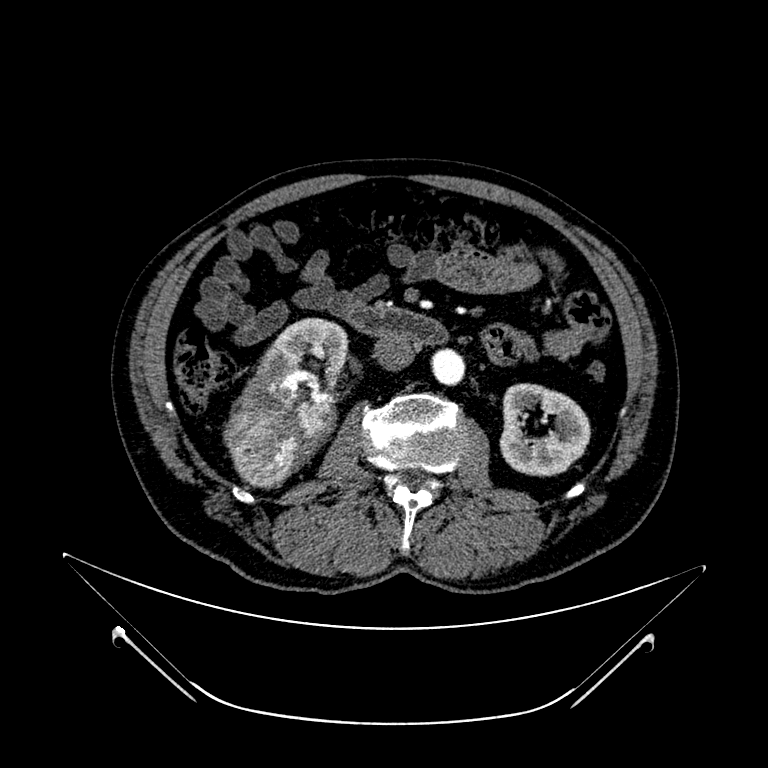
Picture 1: Contrast-enhanced CT (arterial phase), axial slice, soft-tissue window (W 300, L 70).
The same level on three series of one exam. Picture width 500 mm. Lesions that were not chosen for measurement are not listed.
FINDINGS: The picture shows the outlined region in the right kidney, 8.3 × 6.4 cm, averaging 85 HU.
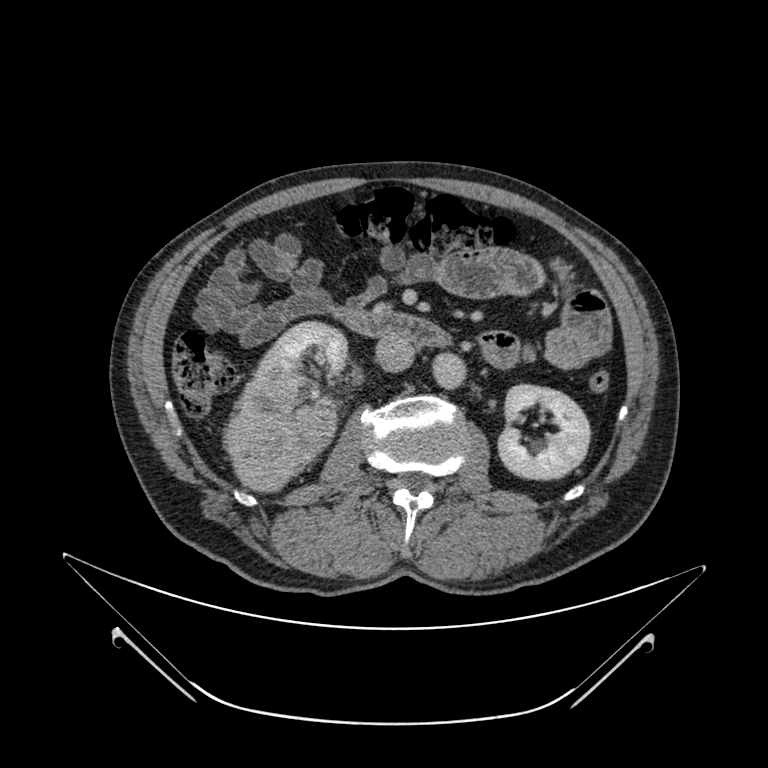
Picture 2: Venous-phase CT, axial slice, soft-tissue window (W 400, L 50).
FINDINGS: The outlined region in the right kidney is seen (8.2 × 6.8 cm, mean 80 HU).
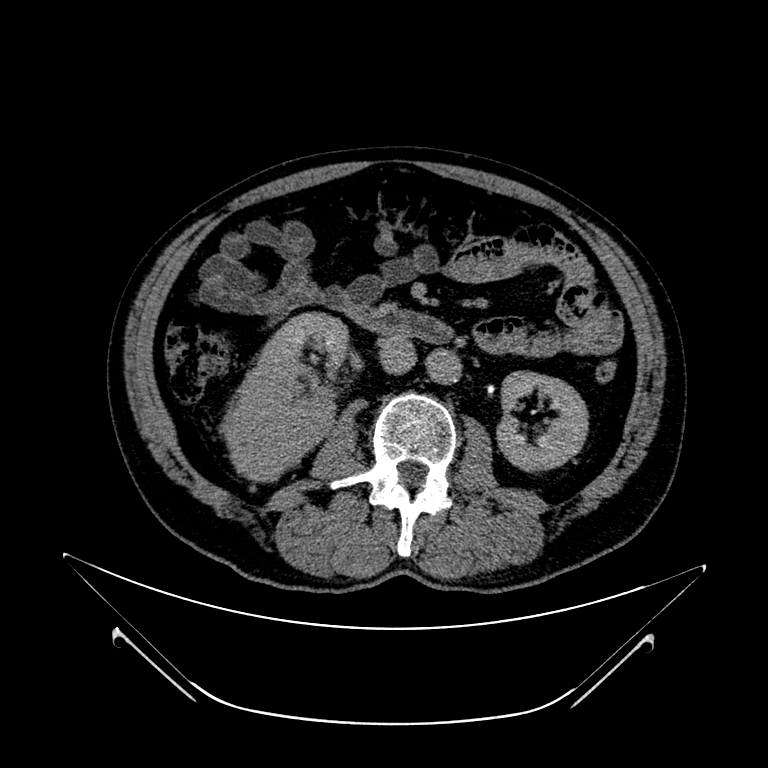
Picture 3: Axial slice of a delayed-phase CT, soft-tissue window (W 300, L 70), mean of 3 thin slices.
FINDINGS: Outlined region in the right kidney: 7.8 cm in long axis, averaging 60 HU.
The outlined region in the right kidney measures 85 HU on picture 1 (arterial phase), 80 HU on picture 2 (venous phase) and 60 HU on picture 3 (delayed phase).